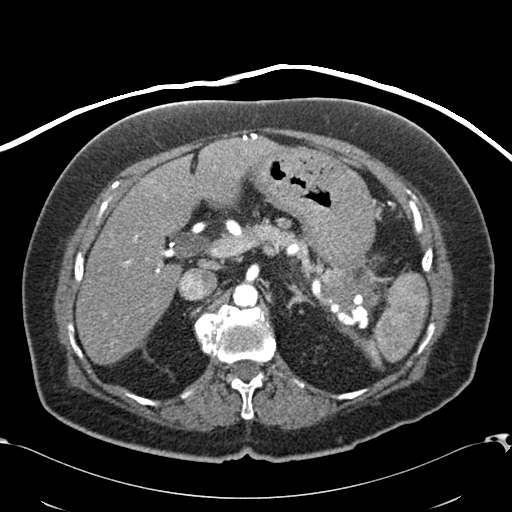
TECHNIQUE: Axial slice of a contrast-enhanced CT, soft-tissue window.
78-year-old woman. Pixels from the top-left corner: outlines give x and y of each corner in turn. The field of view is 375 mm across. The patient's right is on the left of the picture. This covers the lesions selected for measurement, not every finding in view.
FINDINGS: Pancreatic tail mass: 4.0 × 2.8 cm; <outline>349 268 357 282 370 288 372 301 371 306 366 308 363 306 362 296 359 293 355 295 351 312 348 315 340 311 334 300 322 297 320 289 324 283 336 285 342 272</outline>.
IMPRESSION: The pancreatic tail mass proved to be ductal adenocarcinoma of the pancreas.